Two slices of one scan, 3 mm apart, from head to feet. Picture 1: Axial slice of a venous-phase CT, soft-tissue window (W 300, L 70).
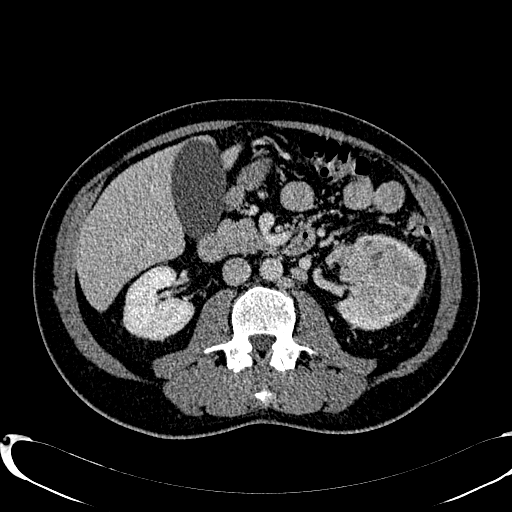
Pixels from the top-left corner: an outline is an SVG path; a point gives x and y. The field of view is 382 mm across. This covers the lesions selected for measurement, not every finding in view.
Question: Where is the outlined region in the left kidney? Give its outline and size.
Answer: Outline M368 236H384L407 246L419 255L424 265L423 280L416 294L404 304L381 315L367 316L356 311L350 300L352 279L344 257L350 246L357 240Z, 6.3 cm in long axis, about 95 HU.
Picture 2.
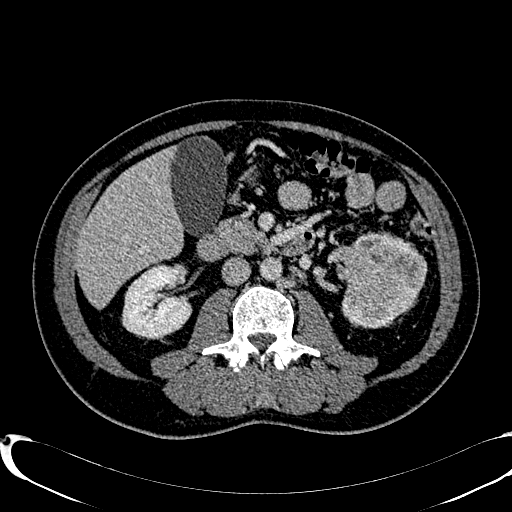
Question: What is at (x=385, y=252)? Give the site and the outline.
Answer: Outlined region in the left kidney, 6.8 × 6.3 cm, mean 95 HU; outline M377 234L387 235L400 239L420 254L426 267L424 278L416 296L404 309L381 320H362L353 317L345 304L348 283L343 261L344 252L360 237Z.
Pathology of the tumor in the left kidney: clear cell renal cell carcinoma.